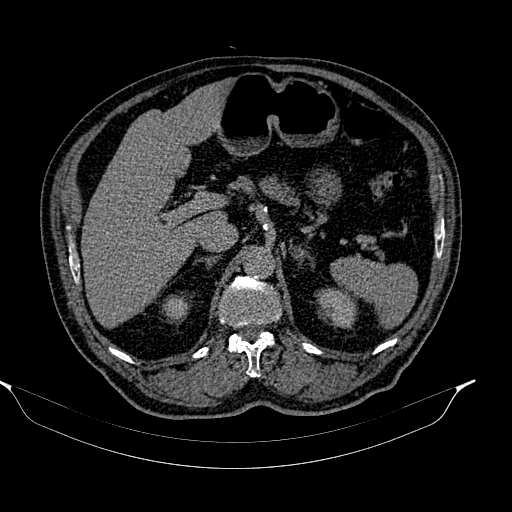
Axial slice of a contrast-enhanced CT, soft-tissue window (W 400, L 90).
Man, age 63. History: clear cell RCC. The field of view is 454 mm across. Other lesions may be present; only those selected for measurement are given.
Lesion in the left adrenal gland: 16 × 13 mm, about 25 HU.